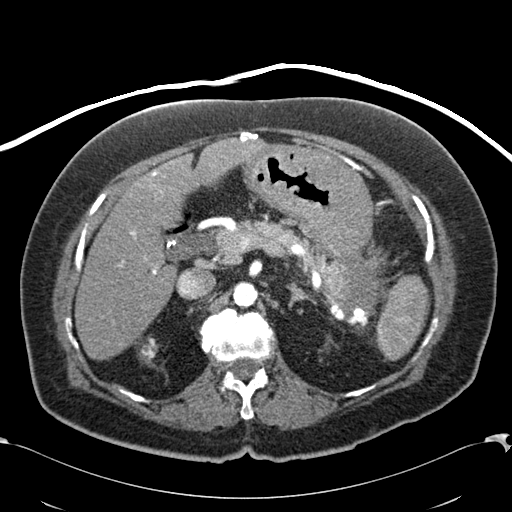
Picture 1: Axial slice of a contrast-enhanced CT, soft-tissue window (W 400, L 40). 375 mm wide.
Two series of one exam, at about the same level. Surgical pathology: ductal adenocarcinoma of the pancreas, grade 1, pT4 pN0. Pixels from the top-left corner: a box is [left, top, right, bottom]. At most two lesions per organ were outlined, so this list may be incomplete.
- Mass in the tail of the pancreas: 42 × 29 mm, mean 50 HU; box [334, 262, 378, 318]
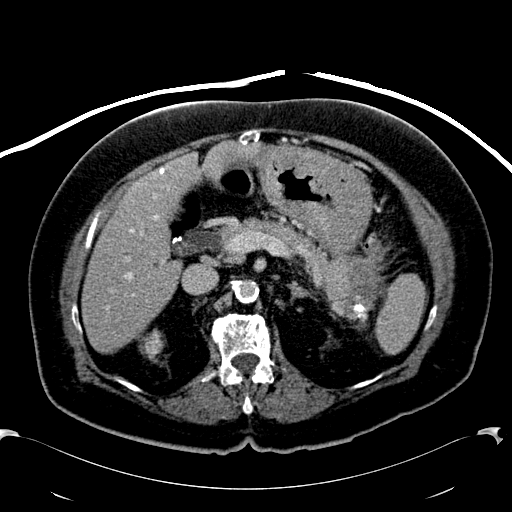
Picture 2: Venous-phase CT, axial slice, soft-tissue window (W 300, L 70). 390 mm wide.
- Mass in the tail of the pancreas: 50 × 44 mm, averaging 70 HU; box [325, 256, 379, 318]
Mean attenuation of the mass in the tail of the pancreas: 50 HU on picture 1 and 70 HU on picture 2 (venous phase).